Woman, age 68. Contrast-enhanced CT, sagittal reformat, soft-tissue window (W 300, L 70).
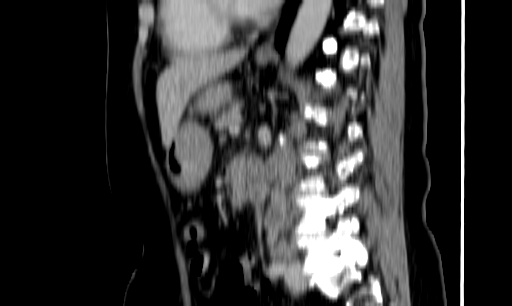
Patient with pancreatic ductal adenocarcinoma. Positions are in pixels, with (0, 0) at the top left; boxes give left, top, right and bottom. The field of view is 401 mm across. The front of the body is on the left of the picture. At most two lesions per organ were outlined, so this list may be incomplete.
- Para-aortic lymph node: 17 mm in short axis, averaging 60 HU; <box>260 145 294 179</box>